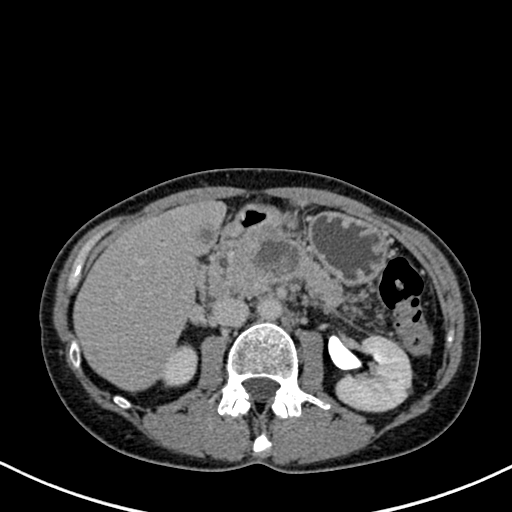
Picture 1: Contrast-enhanced CT, axial slice, soft-tissue window (W 360, L 60).
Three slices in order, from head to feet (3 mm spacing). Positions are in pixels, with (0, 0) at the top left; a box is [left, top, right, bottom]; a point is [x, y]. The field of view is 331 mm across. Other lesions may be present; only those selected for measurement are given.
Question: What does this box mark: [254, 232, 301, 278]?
Answer: Pancreatic head mass, 33 mm in long axis, mean 35 HU.
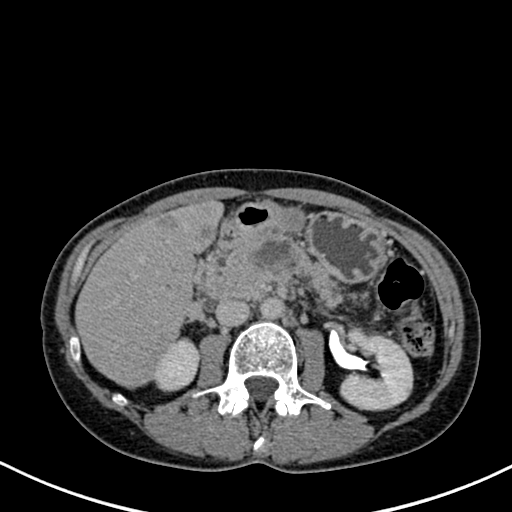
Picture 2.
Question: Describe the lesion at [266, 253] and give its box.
Answer: Pancreatic head mass, 30 × 27 mm, about 40 HU; box [253, 235, 298, 277].
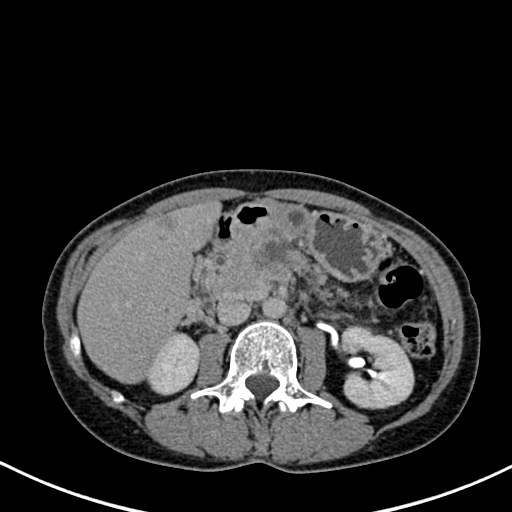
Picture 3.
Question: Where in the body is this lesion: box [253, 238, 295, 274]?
Answer: Pancreatic head mass, 29 × 26 mm, averaging 45 HU.
The pancreatic head mass proved to be pancreatic ductal adenocarcinoma.